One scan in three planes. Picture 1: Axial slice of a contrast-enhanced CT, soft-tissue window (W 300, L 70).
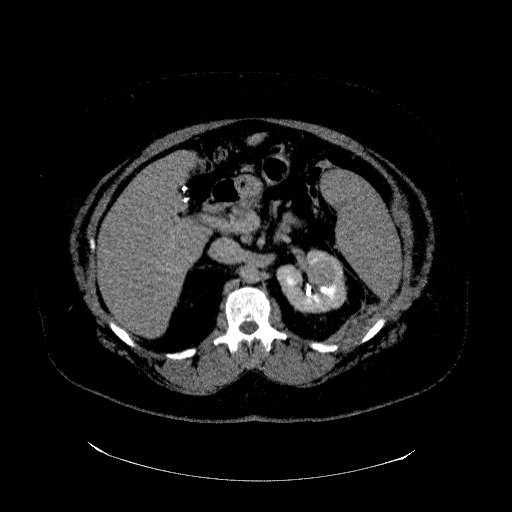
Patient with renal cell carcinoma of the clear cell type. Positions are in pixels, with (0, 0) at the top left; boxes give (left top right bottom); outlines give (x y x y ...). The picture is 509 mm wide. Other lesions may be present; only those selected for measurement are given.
Selected for measurement: Mass in the left kidney: 32 × 28 mm; outline (321 259 331 259 335 264 337 271 334 282 326 286 316 285 311 283 307 275 307 270 309 265 312 262).
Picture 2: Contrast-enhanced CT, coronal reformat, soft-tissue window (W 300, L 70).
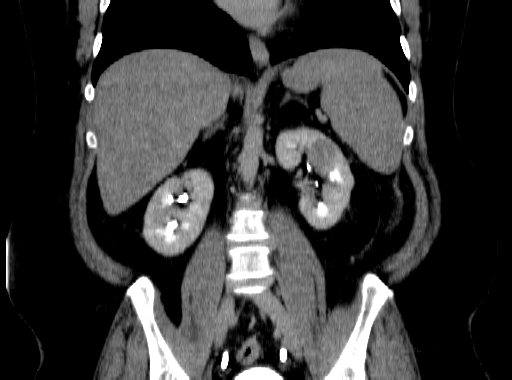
The edge of the lesion in the right adrenal gland is seen (8 mm in long axis); box (203 130 210 135). Mass in the left kidney: 35 × 29 mm; outline (311 139 330 139 335 146 336 158 330 168 317 168 312 165 308 158 307 152 309 142).
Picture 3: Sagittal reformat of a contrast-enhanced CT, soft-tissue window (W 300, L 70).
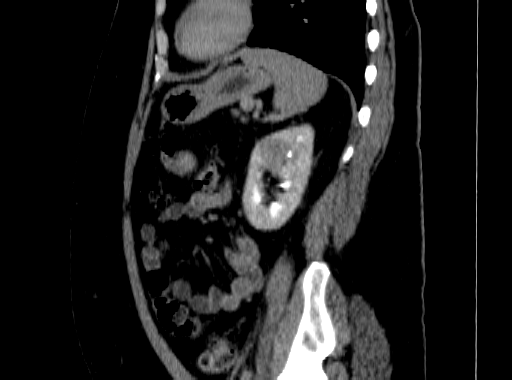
The picture shows a mass in the left kidney, 34 × 27 mm; outline (265 139 285 139 287 146 286 154 279 168 268 168 259 156).
Whole mass in the left kidney: 32 × 28 × 30 mm (long axis, short axis, height); volume about 15 mL. Pathologic stage pT1a, which fits its size.